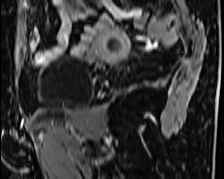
Sagittal reformat of a post-contrast fat-suppressed T1-weighted MRI.
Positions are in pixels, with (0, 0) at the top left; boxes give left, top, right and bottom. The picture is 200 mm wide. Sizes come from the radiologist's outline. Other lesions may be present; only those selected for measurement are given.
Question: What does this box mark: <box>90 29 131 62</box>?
Answer: Uterus (wall and tumor together), 37 × 31 mm.
Pathology of the tumor in the uterus: endometrioid endometrial carcinoma.